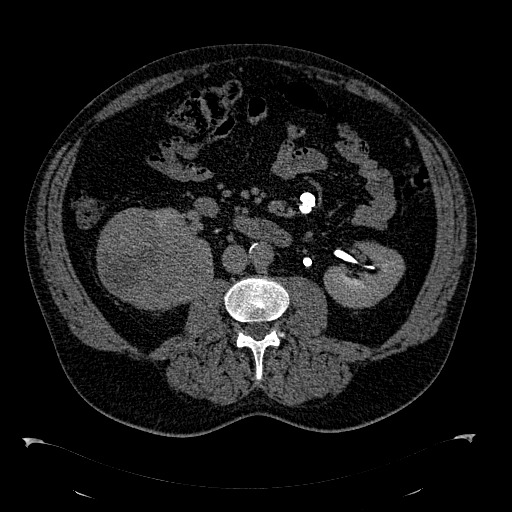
TECHNIQUE: Axial slice of a delayed-phase CT, soft-tissue window (W 450, L 110).
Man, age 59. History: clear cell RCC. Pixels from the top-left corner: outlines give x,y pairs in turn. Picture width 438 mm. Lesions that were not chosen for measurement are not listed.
FINDINGS: The picture shows a mass in the right kidney, 10.4 × 8.9 cm; outline (129,209,175,209,185,220,208,260,212,280,201,293,174,306,146,308,135,305,111,292,99,276,97,246,100,234,107,221,119,212).